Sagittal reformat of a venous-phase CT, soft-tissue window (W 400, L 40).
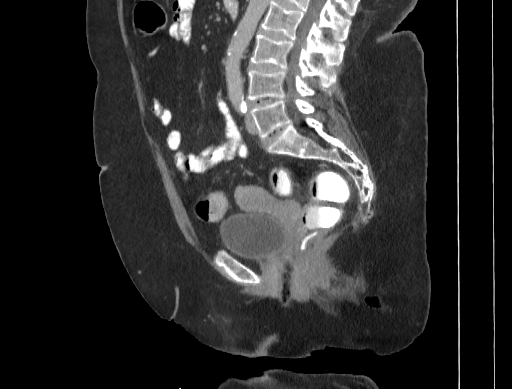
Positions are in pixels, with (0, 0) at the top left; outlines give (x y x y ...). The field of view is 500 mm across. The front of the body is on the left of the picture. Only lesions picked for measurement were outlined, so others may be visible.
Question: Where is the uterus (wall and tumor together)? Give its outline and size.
Answer: Outline (242 186 261 186 274 198 298 201 300 216 294 223 283 223 269 213 244 211 235 200 235 191), 69 × 28 mm.
The tumor in the uterus proved to be endometrial carcinoma, endometrioid type.